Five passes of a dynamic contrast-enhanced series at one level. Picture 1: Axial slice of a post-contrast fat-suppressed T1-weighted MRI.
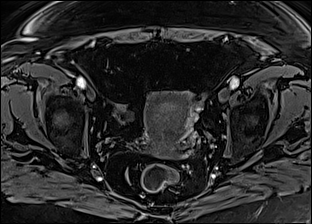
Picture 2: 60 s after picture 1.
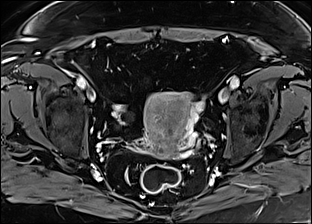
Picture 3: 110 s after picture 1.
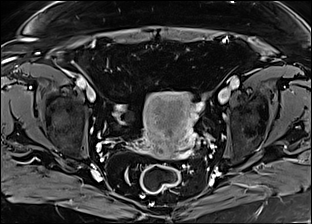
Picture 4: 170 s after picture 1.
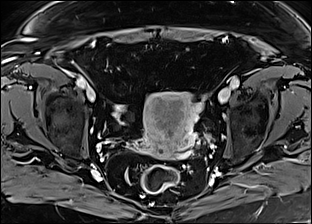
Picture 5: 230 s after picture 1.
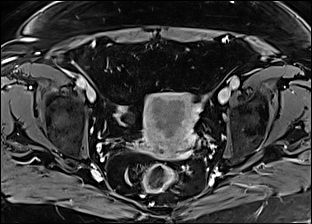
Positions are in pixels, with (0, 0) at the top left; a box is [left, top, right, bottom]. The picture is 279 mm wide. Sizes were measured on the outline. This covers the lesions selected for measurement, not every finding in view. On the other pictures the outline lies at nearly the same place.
FINDINGS: The picture shows an endometrial mass, 4.0 × 3.0 cm; box [152, 97, 185, 138].
Signal of the endometrial mass, relative to picture 1: 1.6× on picture 2, 1.6× on picture 3, 1.6× on picture 4 and 1.5× on picture 5.
IMPRESSION: The endometrial mass proved to be endometrioid adenocarcinoma of the endometrium.